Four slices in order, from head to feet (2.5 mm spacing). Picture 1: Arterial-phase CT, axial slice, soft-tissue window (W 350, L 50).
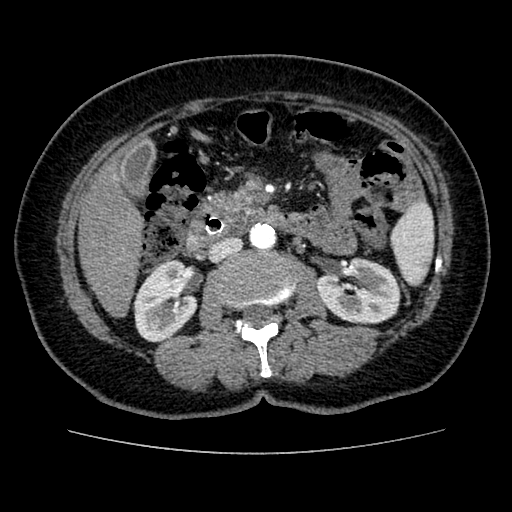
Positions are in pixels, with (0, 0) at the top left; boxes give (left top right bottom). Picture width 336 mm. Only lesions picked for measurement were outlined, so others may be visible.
Selected for measurement:
- Tumor in the head of the pancreas: 1.9 cm in long axis, averaging 40 HU; box (226 211 253 235)
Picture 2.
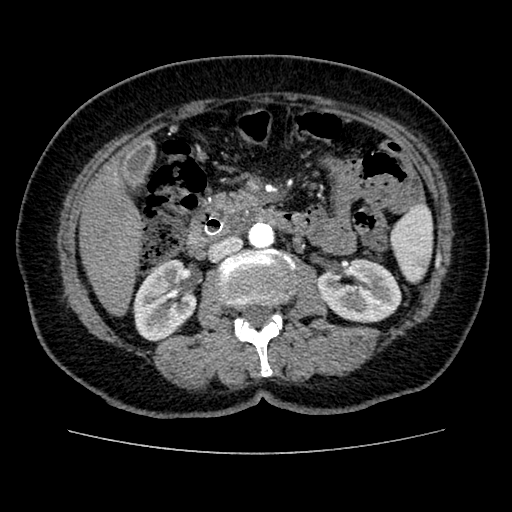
- Tumor in the head of the pancreas: 2.0 × 1.4 cm, about 40 HU; box (226 211 254 233)
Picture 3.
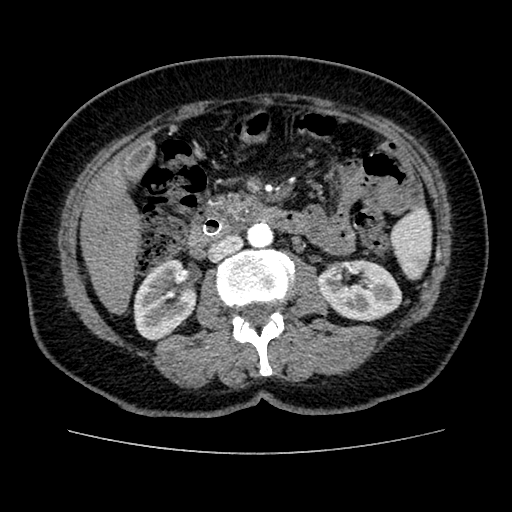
- Tumor in the head of the pancreas: 2.0 × 1.5 cm, about 45 HU; box (222 208 250 232)
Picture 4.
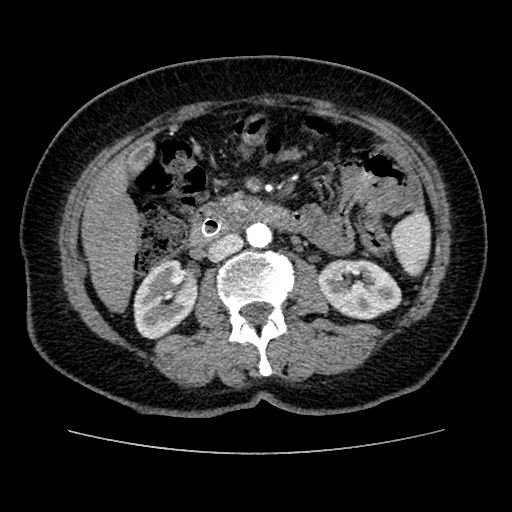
- Tumor in the head of the pancreas: 2.1 cm in long axis, averaging 55 HU; box (218 205 247 230)
Tissue diagnosis of the tumor in the head of the pancreas: pancreatic ductal adenocarcinoma.